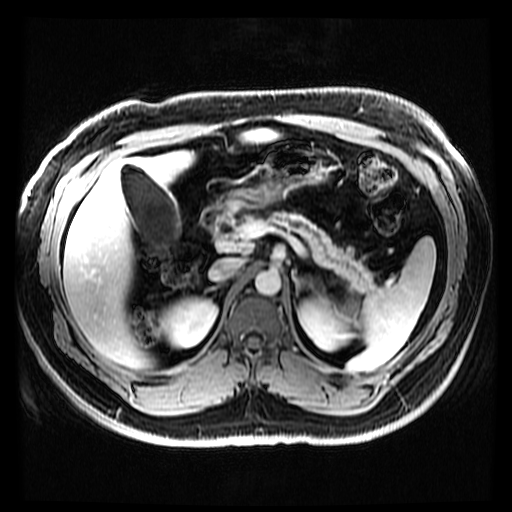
Axial slice of a post-contrast fat-suppressed T1-weighted MRI.
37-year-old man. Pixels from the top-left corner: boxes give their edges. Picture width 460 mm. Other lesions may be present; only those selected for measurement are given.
Retroperitoneal lymph node: 1.2 cm in short axis; box (left=214, top=240, right=254, bottom=254).